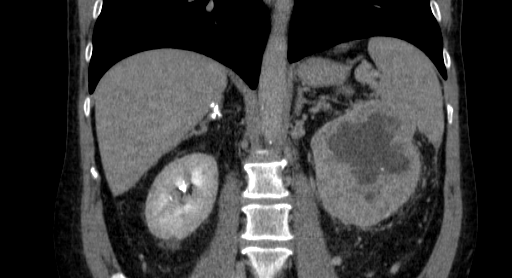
Delayed-phase CT, coronal reformat, soft-tissue window.
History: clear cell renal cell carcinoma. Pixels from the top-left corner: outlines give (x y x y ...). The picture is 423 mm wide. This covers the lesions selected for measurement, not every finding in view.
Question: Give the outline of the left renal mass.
Answer: Outline (390 98 406 106 415 122 414 141 420 170 414 191 401 207 378 223 369 226 344 223 327 212 320 198 311 139 318 129 341 115 349 104 366 99), 11.1 × 9.5 cm.